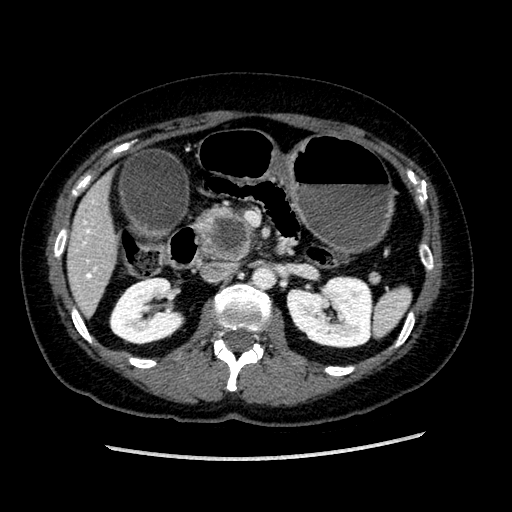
Contrast-enhanced CT (venous phase), axial slice, soft-tissue window (W 400, L 90).
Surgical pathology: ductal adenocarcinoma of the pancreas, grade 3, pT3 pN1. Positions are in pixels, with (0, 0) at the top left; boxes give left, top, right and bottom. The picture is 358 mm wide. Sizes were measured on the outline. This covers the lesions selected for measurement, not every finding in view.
A pancreatic head mass is seen (28 mm in long axis, about 40 HU); <box>210 217 246 255</box>.